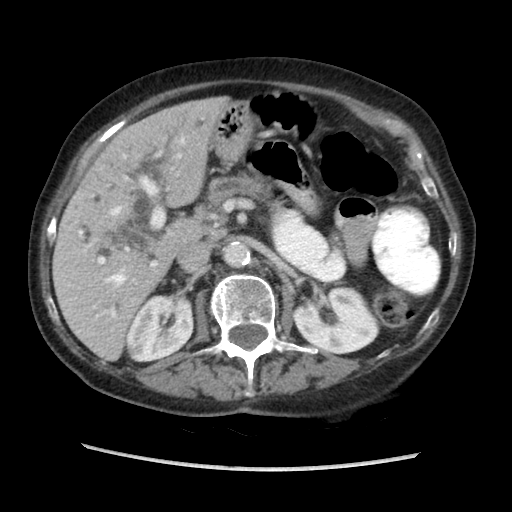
Picture 1: Contrast-enhanced CT, axial slice, soft-tissue window (W 400, L 50).
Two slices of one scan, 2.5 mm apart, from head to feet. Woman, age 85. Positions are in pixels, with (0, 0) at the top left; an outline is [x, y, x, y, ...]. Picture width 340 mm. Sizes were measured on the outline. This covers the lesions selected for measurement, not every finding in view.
A retroperitoneal lymph node is seen (0.9 cm in short axis, mean 105 HU); outline [217, 227, 227, 228, 226, 236, 211, 242, 206, 241, 206, 236, 212, 229].
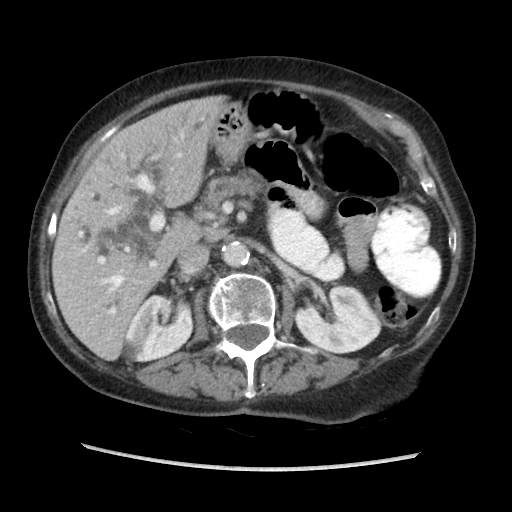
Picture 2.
A retroperitoneal lymph node is seen (1.0 cm in short axis, mean 100 HU); outline [227, 227, 229, 228, 228, 234, 224, 238, 214, 242, 207, 242, 204, 239, 205, 232, 209, 228].